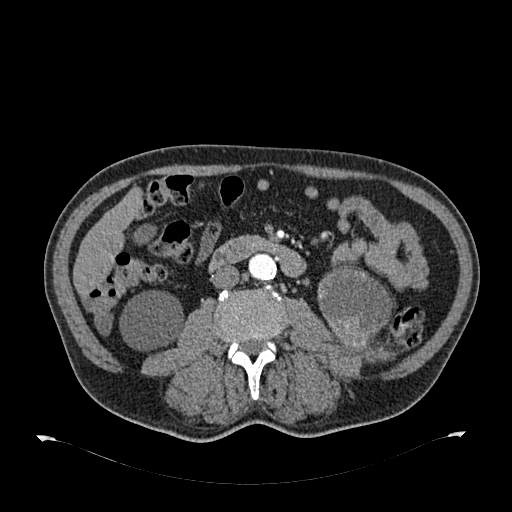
Picture 1: Arterial-phase CT, axial slice, soft-tissue window (W 400, L 40). 458 mm wide.
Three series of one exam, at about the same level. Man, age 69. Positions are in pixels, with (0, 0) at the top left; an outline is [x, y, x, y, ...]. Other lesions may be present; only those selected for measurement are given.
[{"finding": "mass in the left kidney", "details": "77 mm in long axis, mean 25 HU", "outline": "[341, 267, 353, 267, 371, 275, 386, 286, 391, 295, 392, 307, 388, 322, 372, 336, 364, 349, 359, 350, 349, 348, 339, 340, 326, 321, 319, 306, 318, 286, 321, 279, 327, 273]"}]
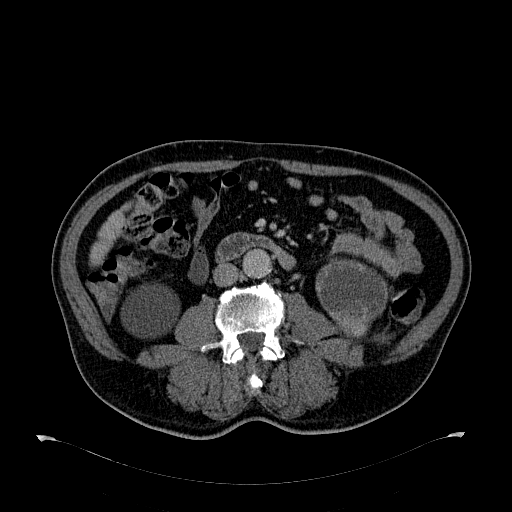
Picture 2: Axial slice of a contrast-enhanced CT (venous phase), soft-tissue window (W 400, L 90), mean of 3 thin slices. 458 mm wide.
[{"finding": "mass in the left kidney", "details": "72 × 60 mm, averaging 25 HU", "outline": "[349, 259, 362, 262, 378, 272, 388, 287, 386, 305, 374, 318, 368, 333, 356, 335, 337, 324, 326, 311, 316, 292, 315, 276, 332, 261]"}]
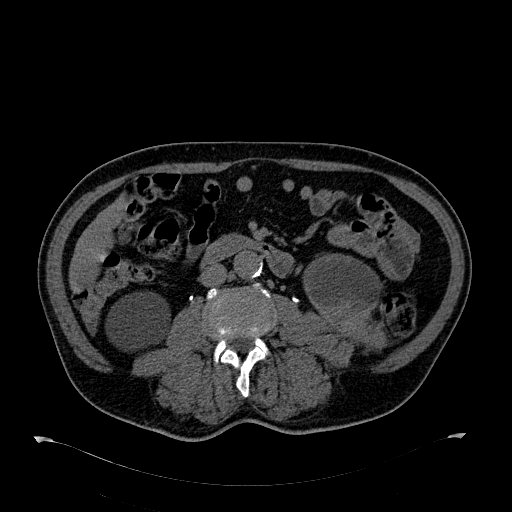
Picture 3: Axial slice of a delayed-phase CT, soft-tissue window (W 450, L 110), mean of 3 thin slices. 455 mm wide.
[{"finding": "mass in the left kidney", "details": "87 mm in long axis, averaging 20 HU", "outline": "[338, 253, 364, 263, 374, 271, 380, 286, 381, 318, 372, 338, 358, 341, 348, 337, 313, 306, 303, 289, 305, 269, 312, 261, 320, 256]"}]
Mean attenuation of the mass in the left kidney: 25 HU on picture 1 (arterial phase), 25 HU on picture 2 (venous phase) and 20 HU on picture 3 (delayed phase).
The mass in the left kidney proved to be clear cell renal cell carcinoma.